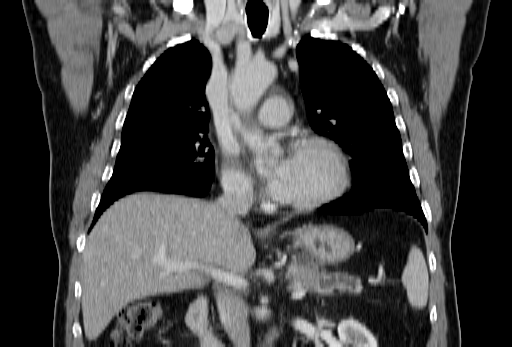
CT, coronal reformat, soft-tissue window (W 350, L 50).
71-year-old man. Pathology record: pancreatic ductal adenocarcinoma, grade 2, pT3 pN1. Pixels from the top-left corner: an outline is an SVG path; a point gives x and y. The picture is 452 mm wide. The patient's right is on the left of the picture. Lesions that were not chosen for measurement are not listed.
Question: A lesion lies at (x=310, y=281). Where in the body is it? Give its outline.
Answer: Tumor in the body of the pancreas, 34 × 34 mm; outline M302 255L305 258L314 259L316 261L322 262L321 276L323 280L318 283L319 288H296L291 284L289 280L292 274L290 267L296 264L297 256Z.